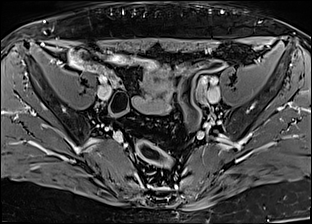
Picture 1: Post-contrast fat-suppressed T1-weighted MRI, axial slice.
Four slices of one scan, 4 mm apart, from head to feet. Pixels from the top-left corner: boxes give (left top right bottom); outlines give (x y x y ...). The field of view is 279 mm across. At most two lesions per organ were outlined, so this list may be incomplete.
FINDINGS: The edge of the right pelvic lymph node is seen (6 × 4 mm); box (94 102 98 107).
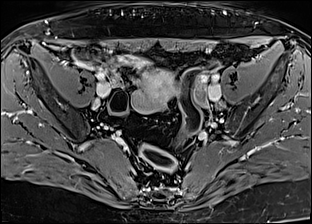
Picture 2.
FINDINGS:
1. Right pelvic lymph node: 6 mm in short axis; outline (96 97 98 97 99 99 99 105 97 109 93 110 92 104).
2. The edge of the uterus is seen (34 × 31 mm); outline (153 68 160 68 165 69 173 74 175 80 175 90 173 95 169 100 164 101 156 101 150 99 143 88 142 83 142 75 146 70).
3. Left pelvic lymph node: 8 mm in short axis; box (215 100 225 110).
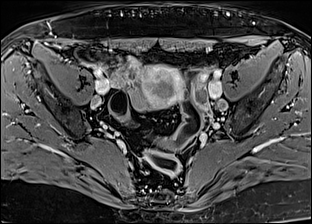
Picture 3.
FINDINGS:
1. A right pelvic lymph node is seen (10 mm in short axis); outline (99 95 101 97 101 103 95 109 91 109 90 103 93 96).
2. The uterus is seen (44 × 40 mm); outline (160 64 176 68 180 72 183 82 182 97 167 107 152 107 145 97 140 77 142 69 146 65).
3. A left pelvic lymph node is seen (12 × 11 mm); box (216 99 228 110).
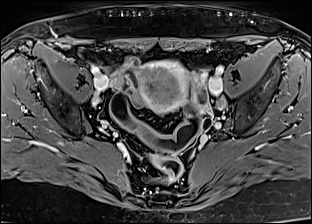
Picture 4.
FINDINGS:
1. A right pelvic lymph node is seen (9 mm in short axis); outline (96 93 99 95 101 101 93 106 91 101 93 95).
2. The picture shows the uterus with the tumor inside it, 53 × 49 mm; outline (172 60 178 62 188 72 189 84 183 105 164 113 156 113 146 107 141 99 136 71 137 67 147 62).
3. A left pelvic lymph node is seen (12 × 10 mm); outline (220 96 226 98 227 104 224 108 220 109 217 107 217 100).
IMPRESSION: Pathology of the tumor in the uterus: endometrioid adenocarcinoma of the endometrium.